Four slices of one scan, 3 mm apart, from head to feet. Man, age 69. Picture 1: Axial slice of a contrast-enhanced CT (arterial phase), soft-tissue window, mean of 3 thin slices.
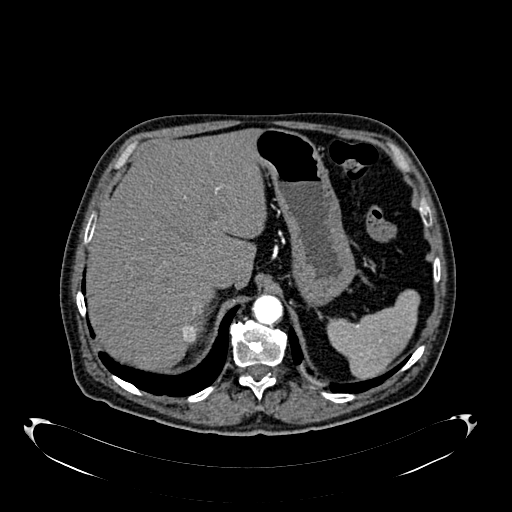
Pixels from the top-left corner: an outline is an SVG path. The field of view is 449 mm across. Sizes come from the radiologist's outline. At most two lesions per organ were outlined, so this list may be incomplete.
Outer part of the mass in the right kidney: 21 × 16 mm; outline M186 324H197L202 326V329L198 332L193 342H186L182 338V328Z.
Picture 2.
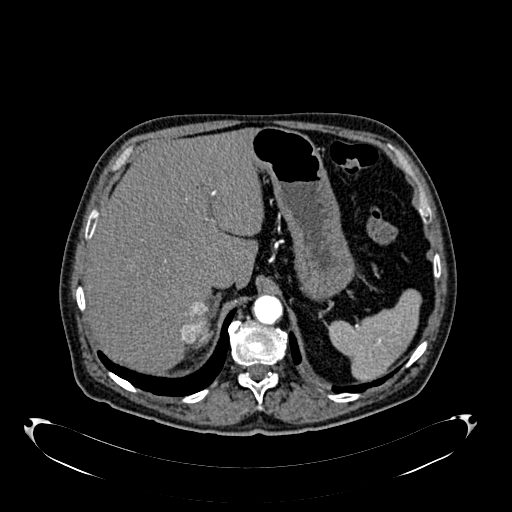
The picture shows the edge of the mass in the right kidney, 40 mm in long axis; outline M195 301H202L207 309L209 319L208 332L199 340L193 343H186L180 338L181 325L191 303Z.
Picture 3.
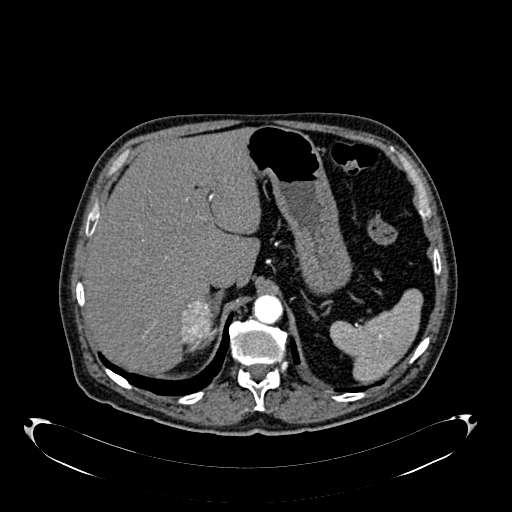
Edge of the mass in the right kidney: 42 mm in long axis; outline M196 299H202L208 303L211 312L210 331L201 342L195 344L186 343L182 341L179 334V317L183 307L188 302Z.
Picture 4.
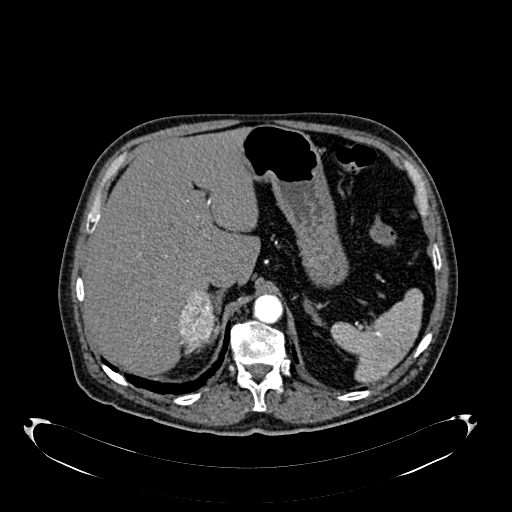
Mass in the right kidney: 52 × 33 mm; outline M196 291H202L209 295L211 301L213 329L205 344L190 348L179 341L176 327L177 316L187 297Z.
Pathology of the mass in the right kidney: clear cell renal cell carcinoma.